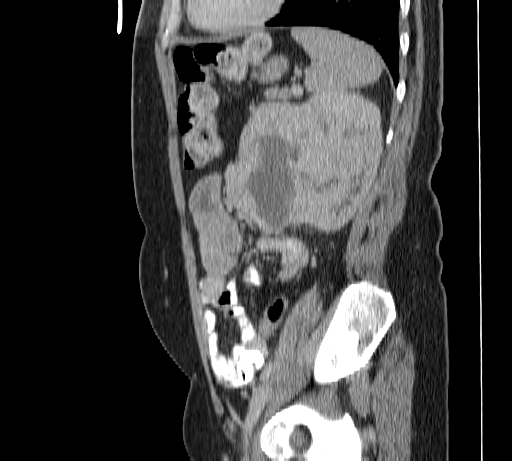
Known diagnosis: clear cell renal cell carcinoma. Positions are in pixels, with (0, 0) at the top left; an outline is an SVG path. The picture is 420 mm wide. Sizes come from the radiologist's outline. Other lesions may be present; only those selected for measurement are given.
[{"finding": "tumor in the left kidney", "details": "12.6 cm in long axis", "outline": "M265 102H291L296 106H311L329 114L349 130L367 139L374 157L344 203L320 215H310L294 226H287L281 233H261L255 224L227 200L224 188L226 168L238 156L240 132L256 107Z"}]
Sagittal reformat of a CT, soft-tissue window.